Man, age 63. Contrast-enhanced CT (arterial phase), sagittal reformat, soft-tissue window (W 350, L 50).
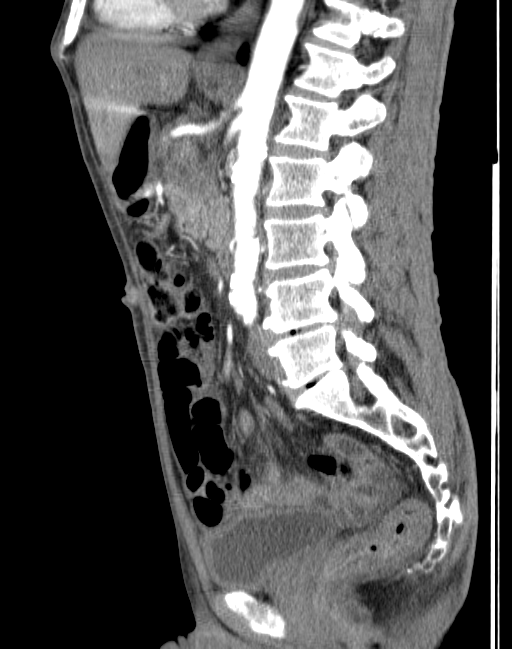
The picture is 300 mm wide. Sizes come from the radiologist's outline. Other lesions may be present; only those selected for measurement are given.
FINDINGS: Mass in the pancreas: 23 × 10 mm, about 50 HU.
IMPRESSION: The mass in the pancreas proved to be ductal adenocarcinoma of the pancreas.